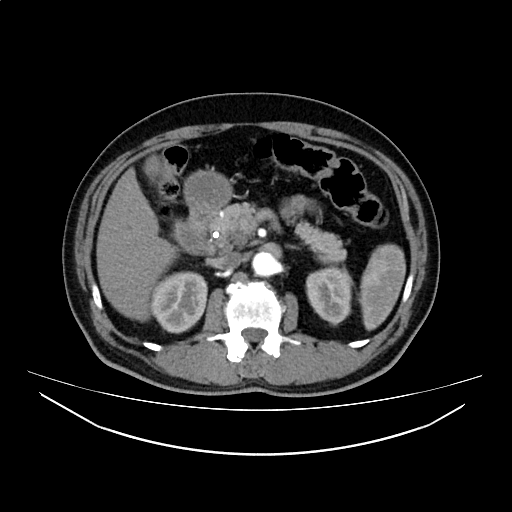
Picture 1: Axial slice of a contrast-enhanced CT, soft-tissue window.
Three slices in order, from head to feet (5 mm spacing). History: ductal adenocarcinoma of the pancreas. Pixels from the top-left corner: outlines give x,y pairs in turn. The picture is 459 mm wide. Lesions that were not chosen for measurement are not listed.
[{"finding": "tumor in the head of the pancreas", "details": "22 × 15 mm", "outline": "(232,228,237,228,246,234,247,238,244,244,228,246,224,244,223,236,228,230)"}]
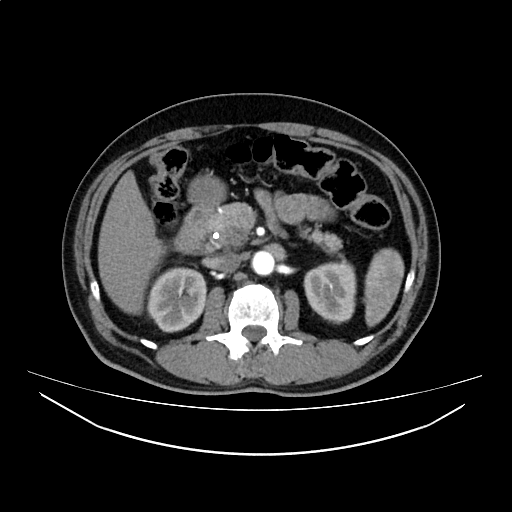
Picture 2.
[{"finding": "tumor in the head of the pancreas", "details": "28 × 20 mm", "outline": "(227,225,240,226,248,231,248,237,241,245,224,246,219,242,221,231)"}]
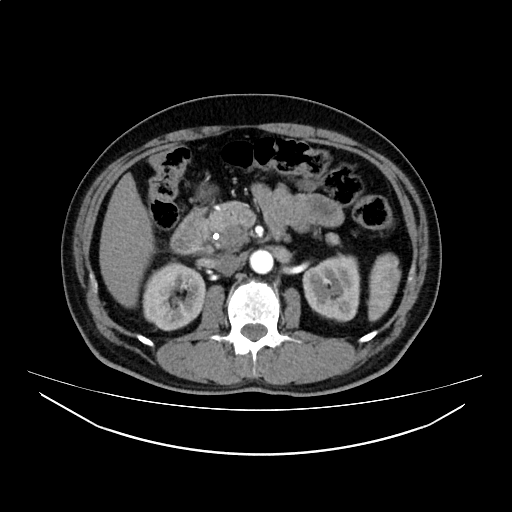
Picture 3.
[{"finding": "tumor in the head of the pancreas", "details": "27 × 23 mm", "outline": "(232,225,246,232,248,235,248,239,236,250,227,250,222,248,219,240,223,229,226,226)"}]